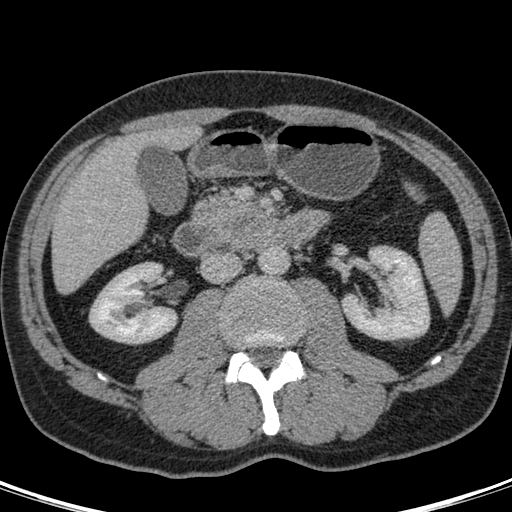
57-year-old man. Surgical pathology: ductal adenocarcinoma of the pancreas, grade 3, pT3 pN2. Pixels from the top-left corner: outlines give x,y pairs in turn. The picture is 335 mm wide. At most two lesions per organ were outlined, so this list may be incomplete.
- Pancreatic head mass: 63 × 32 mm, mean 60 HU; outline (206,198,239,198,252,201,276,215,281,221,284,233,282,239,267,247,241,248,223,242,209,228,195,224,191,212,198,201)
Contrast-enhanced CT (venous phase), axial slice, soft-tissue window (W 400, L 40), mean of 5 thin slices.